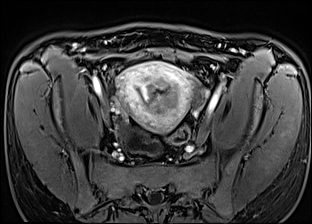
Picture 1: Post-contrast fat-suppressed T1-weighted MRI, oblique axial slice.
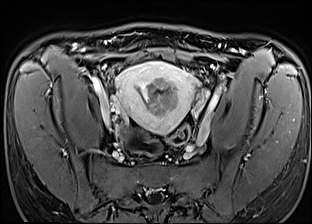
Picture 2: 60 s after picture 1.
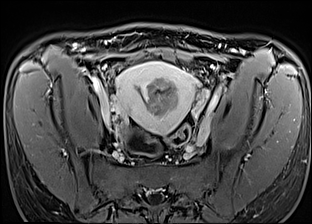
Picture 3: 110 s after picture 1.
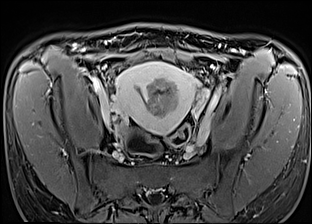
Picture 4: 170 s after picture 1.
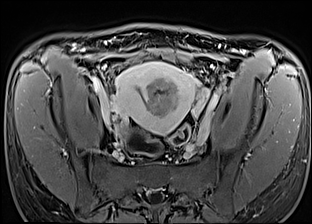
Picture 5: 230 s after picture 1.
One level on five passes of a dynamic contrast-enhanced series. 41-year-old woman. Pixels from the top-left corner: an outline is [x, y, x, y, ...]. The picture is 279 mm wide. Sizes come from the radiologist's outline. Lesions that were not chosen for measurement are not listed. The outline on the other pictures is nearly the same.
The picture shows the tumor-bearing uterus, 7.3 cm in long axis; outline [164, 62, 192, 78, 194, 96, 191, 105, 177, 126, 165, 135, 145, 128, 120, 107, 115, 83, 120, 73, 143, 63].
Pathology of the tumor in the uterus: endometrial carcinoma, endometrioid type.